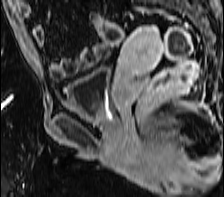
Sagittal reformat of a post-contrast fat-suppressed T1-weighted MRI.
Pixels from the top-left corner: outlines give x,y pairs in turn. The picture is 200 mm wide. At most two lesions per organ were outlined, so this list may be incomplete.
The uterus (wall and tumor together) is seen (69 × 36 mm); outline (140,25,156,25,163,49,157,64,149,71,133,76,129,88,122,91,115,91,111,85,116,77,115,70,120,50,128,35).
The tumor in the uterus proved to be endometrial carcinoma, endometrioid type.